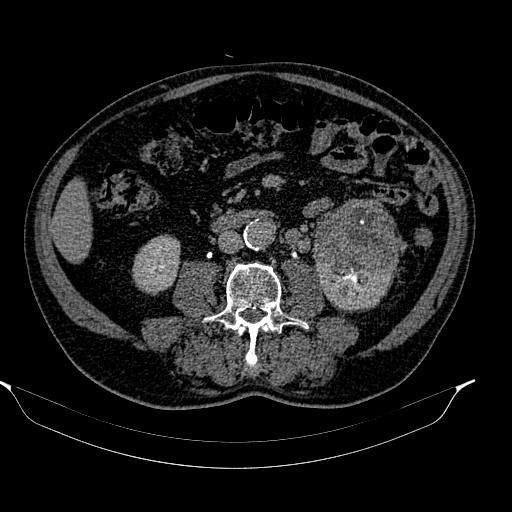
Picture 1: Contrast-enhanced CT, axial slice, soft-tissue window (W 400, L 90).
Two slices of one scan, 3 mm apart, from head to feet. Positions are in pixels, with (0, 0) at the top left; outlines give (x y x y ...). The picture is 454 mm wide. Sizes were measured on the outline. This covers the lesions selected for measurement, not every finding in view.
FINDINGS: A mass in the left kidney is seen (80 × 75 mm); outline (372 199 383 202 387 207 399 235 399 250 395 265 388 271 379 274 352 271 343 275 334 275 327 272 320 266 316 255 315 233 318 223 331 211 351 201).
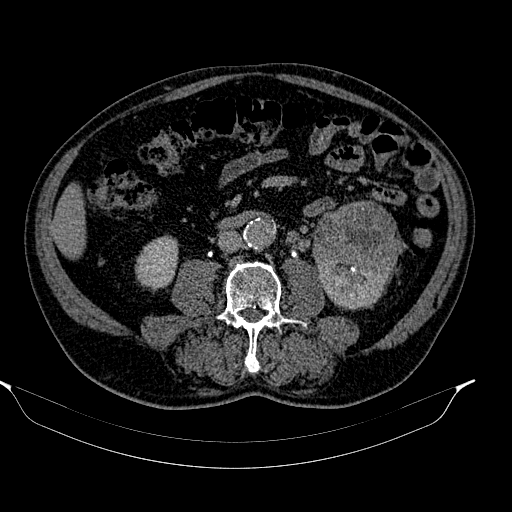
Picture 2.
FINDINGS: Mass in the left kidney: 78 × 75 mm; outline (358 200 373 200 385 206 397 226 397 261 385 273 349 281 330 272 319 261 315 250 315 230 321 218 338 206).
IMPRESSION: Pathology of the mass in the left kidney: clear cell renal cell carcinoma.